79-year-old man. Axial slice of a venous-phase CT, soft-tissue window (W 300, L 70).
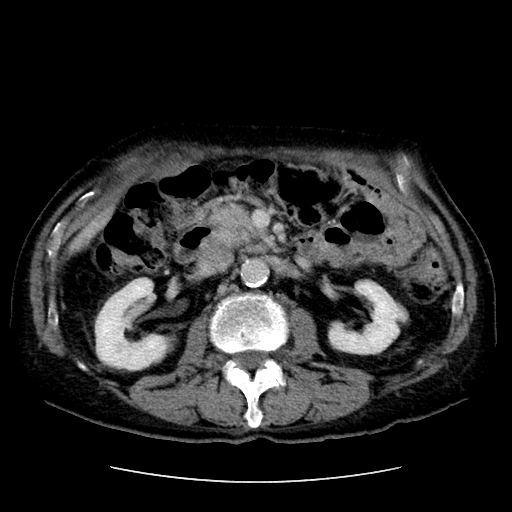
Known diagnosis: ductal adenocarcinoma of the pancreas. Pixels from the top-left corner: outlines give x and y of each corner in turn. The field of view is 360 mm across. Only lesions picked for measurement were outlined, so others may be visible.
Selected for measurement: Pancreatic head mass: 3.0 cm in long axis, averaging 90 HU; <outline>231 204 245 205 253 222 253 232 250 238 238 245 227 243 215 224 216 212</outline>.